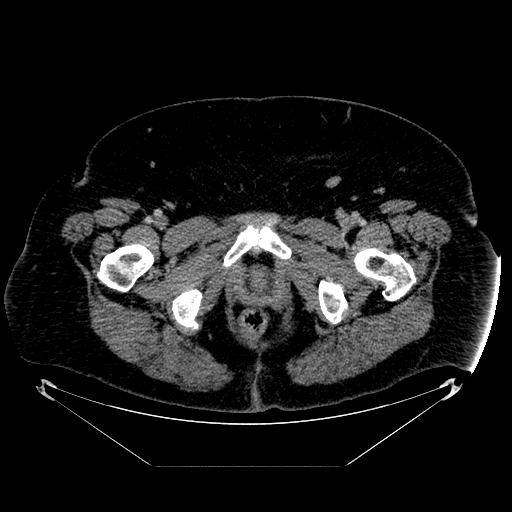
Picture 1: Contrast-enhanced CT, axial slice, soft-tissue window.
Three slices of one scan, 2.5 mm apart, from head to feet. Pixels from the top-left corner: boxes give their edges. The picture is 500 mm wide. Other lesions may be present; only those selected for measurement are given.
Left inguinal lymph node: 12 mm in short axis; box (left=325, top=176, right=341, bottom=187).
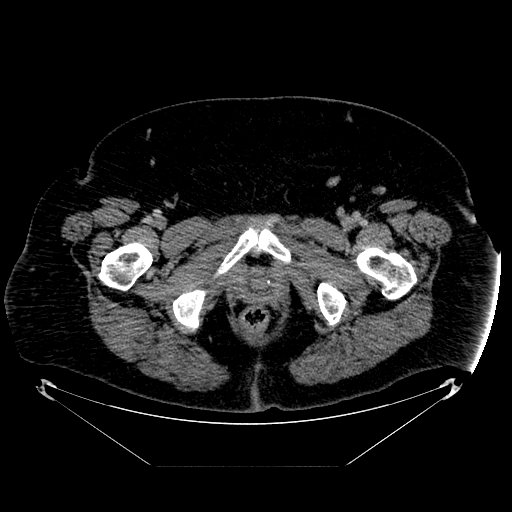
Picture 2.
The picture shows a left inguinal lymph node, 10 mm in short axis; box (left=326, top=175, right=340, bottom=187).
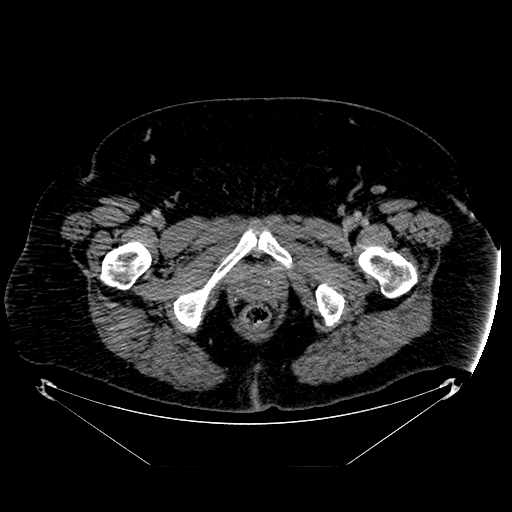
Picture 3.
The picture shows a left inguinal lymph node, 7 mm in short axis; box (left=329, top=176, right=339, bottom=184).